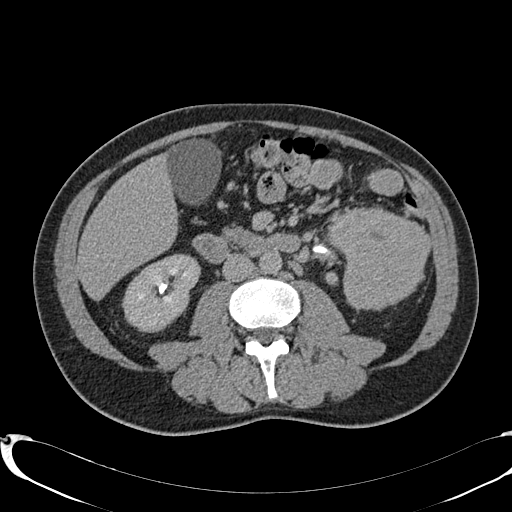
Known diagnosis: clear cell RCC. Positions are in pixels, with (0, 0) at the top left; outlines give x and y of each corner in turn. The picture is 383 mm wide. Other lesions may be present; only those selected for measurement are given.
- Region outlined for the tumor in the left kidney: 8.1 cm in long axis; <outline>354 208 373 208 402 216 425 230 429 239 429 250 420 280 414 290 394 304 384 307 361 309 349 303 343 284 345 258 328 235 330 224 341 212</outline>
Delayed-phase CT, axial slice, soft-tissue window, mean of 3 thin slices.